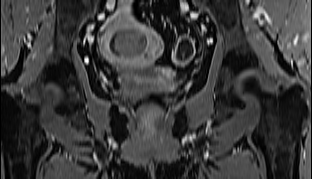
Post-contrast fat-suppressed T1-weighted MRI, coronal reformat.
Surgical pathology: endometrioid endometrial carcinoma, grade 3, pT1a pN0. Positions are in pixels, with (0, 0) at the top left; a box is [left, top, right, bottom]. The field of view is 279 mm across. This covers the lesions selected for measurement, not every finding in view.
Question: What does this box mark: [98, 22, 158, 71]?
Answer: Uterus with the tumor inside it, 55 × 45 mm.